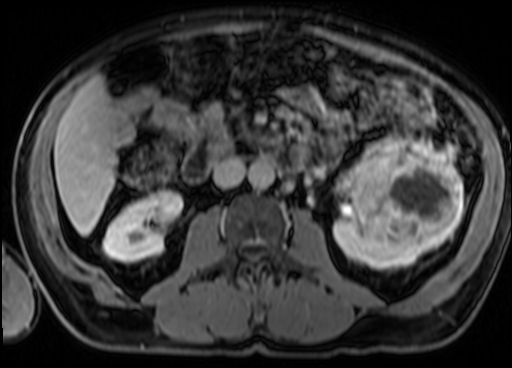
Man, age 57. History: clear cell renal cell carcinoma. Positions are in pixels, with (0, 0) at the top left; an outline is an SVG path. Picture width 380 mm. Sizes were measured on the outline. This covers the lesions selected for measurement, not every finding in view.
[{"finding": "mass in the left kidney", "details": "92 × 79 mm", "outline": "M398 135L427 144L439 151L458 174L464 190V214L459 227L446 241L428 247L388 244L376 240L365 229L358 206L359 161L365 149L376 138Z"}]
Axial slice of a post-contrast fat-suppressed T1-weighted MRI.